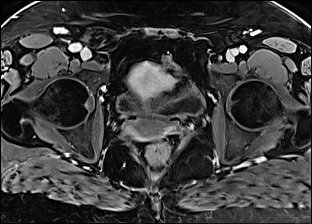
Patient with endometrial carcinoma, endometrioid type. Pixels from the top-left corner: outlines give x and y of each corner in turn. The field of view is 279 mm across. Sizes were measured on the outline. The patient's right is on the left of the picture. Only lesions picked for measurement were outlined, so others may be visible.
The uterus (part 1 of 2) is seen (29 × 15 mm); <outline>140 120 158 120 162 121 165 124 165 128 161 133 150 136 145 136 139 134 134 130 133 126 135 122</outline>. The picture shows the uterus (part 2 of 2), 46 mm in long axis; <outline>149 61 165 68 177 81 172 89 152 99 150 107 146 111 131 92 126 78 132 66</outline>.
Post-contrast fat-suppressed T1-weighted MRI, axial slice.